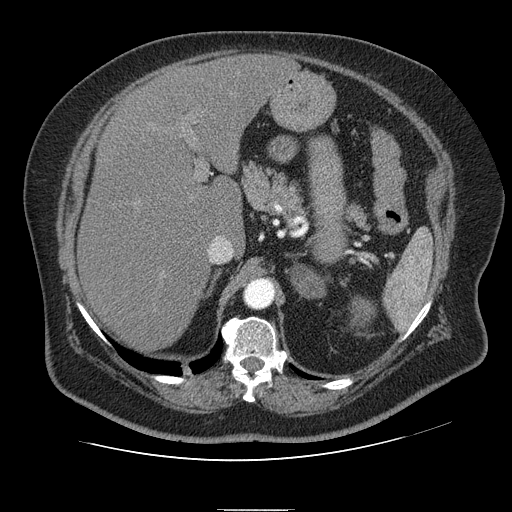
Axial slice of a contrast-enhanced CT, soft-tissue window (W 400, L 40).
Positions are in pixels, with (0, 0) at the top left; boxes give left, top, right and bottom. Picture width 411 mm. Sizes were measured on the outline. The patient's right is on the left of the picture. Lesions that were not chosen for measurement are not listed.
| Finding | Details | Position |
|---|---|---|
| Mass in the left adrenal gland | 36 mm in long axis, averaging 20 HU | <box>288 262 325 298</box> |
| Outer part of the mass in the left kidney | 28 × 24 mm | <box>347 296 375 328</box> |